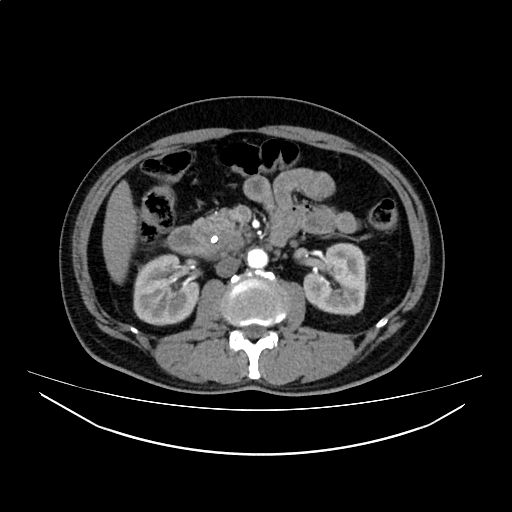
Picture 1: Axial slice of a contrast-enhanced CT, soft-tissue window (W 350, L 50).
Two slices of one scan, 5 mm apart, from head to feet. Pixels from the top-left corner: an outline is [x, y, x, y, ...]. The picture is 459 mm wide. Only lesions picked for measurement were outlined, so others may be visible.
- Tumor in the head of the pancreas: 2.3 × 1.7 cm, about 50 HU; outline [226, 232, 234, 232, 241, 236, 243, 244, 237, 250, 222, 250, 218, 246, 220, 236]
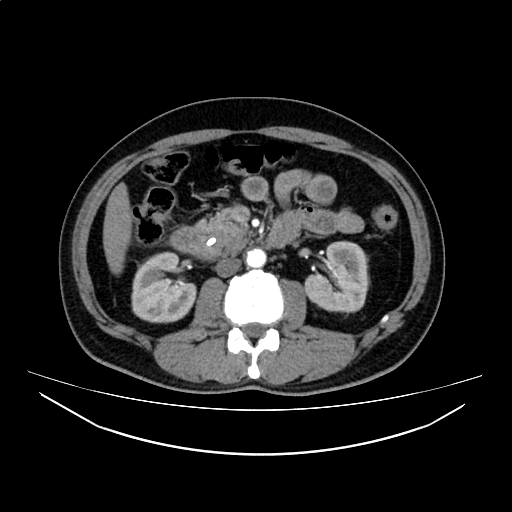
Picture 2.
- Tumor in the head of the pancreas: 2.0 × 1.6 cm, averaging 55 HU; outline [229, 234, 238, 234, 243, 237, 244, 245, 243, 248, 238, 251, 229, 250, 225, 248, 223, 245, 223, 239]
The tumor in the head of the pancreas proved to be ductal adenocarcinoma of the pancreas.